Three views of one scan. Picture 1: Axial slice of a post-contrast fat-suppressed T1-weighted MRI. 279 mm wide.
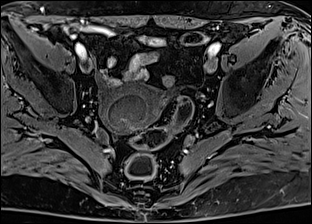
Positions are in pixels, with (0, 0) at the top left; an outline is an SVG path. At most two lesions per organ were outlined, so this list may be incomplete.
FINDINGS: Uterus (wall and tumor together): 57 × 43 mm; outline M129 83L153 89L160 97V103L150 125L125 134H117L103 126L99 106L107 93Z.
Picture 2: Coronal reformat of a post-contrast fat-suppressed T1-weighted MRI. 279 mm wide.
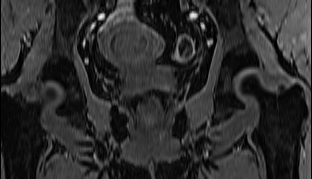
FINDINGS: Uterus (wall and tumor together): 55 × 44 mm; outline M119 22H138L155 34L158 40L157 52L147 66L137 71H120L105 59L97 43L100 34L108 32Z.
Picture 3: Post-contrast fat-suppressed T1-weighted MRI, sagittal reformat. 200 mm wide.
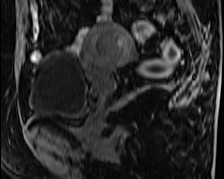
FINDINGS: The picture shows the uterus (wall and tumor together), 48 mm in long axis; outline M102 22H115L130 33L133 40L132 58L124 66L115 71H98L83 58L82 52L88 34L93 27Z.
Whole uterus (wall and tumor together): 57 × 43 mm across and 44 mm from top to bottom; volume about 55 mL.
IMPRESSION: Tissue diagnosis of the tumor in the uterus: endometrioid adenocarcinoma of the endometrium.